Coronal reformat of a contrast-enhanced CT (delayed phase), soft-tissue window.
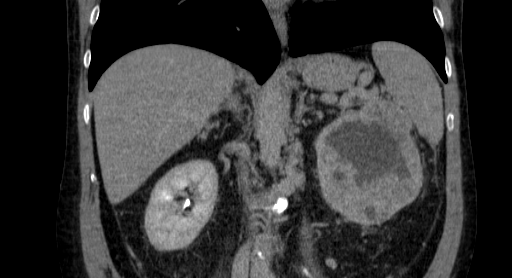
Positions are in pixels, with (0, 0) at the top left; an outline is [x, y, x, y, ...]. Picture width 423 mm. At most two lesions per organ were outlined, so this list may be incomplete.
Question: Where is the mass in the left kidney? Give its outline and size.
Answer: Outline [390, 100, 401, 106, 413, 123, 411, 132, 421, 163, 421, 185, 412, 201, 382, 223, 363, 226, 345, 218, 325, 201, 320, 184, 314, 143, 319, 131, 350, 110, 358, 110, 364, 102], 10.7 cm in long axis.
Tissue diagnosis of the mass in the left kidney: clear cell renal cell carcinoma.